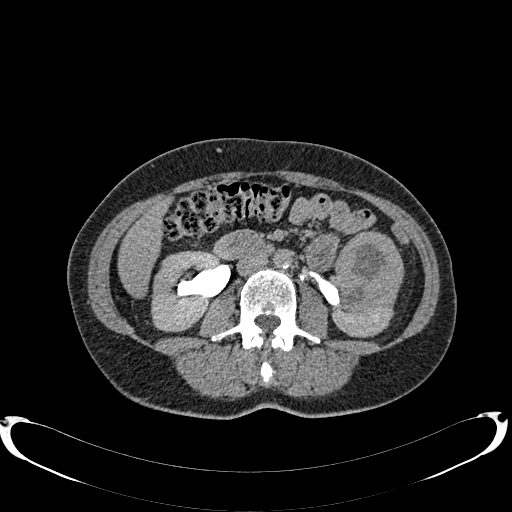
Picture 1: Axial slice of a contrast-enhanced CT (delayed phase), soft-tissue window (W 400, L 40).
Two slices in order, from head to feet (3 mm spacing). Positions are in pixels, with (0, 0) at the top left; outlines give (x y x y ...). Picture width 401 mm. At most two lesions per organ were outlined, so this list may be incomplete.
- Left renal mass: 6.2 cm in long axis, mean 50 HU; outline (363 232 375 232 389 236 402 261 403 275 396 289 376 305 363 308 350 304 343 298 335 280 335 261 349 239)
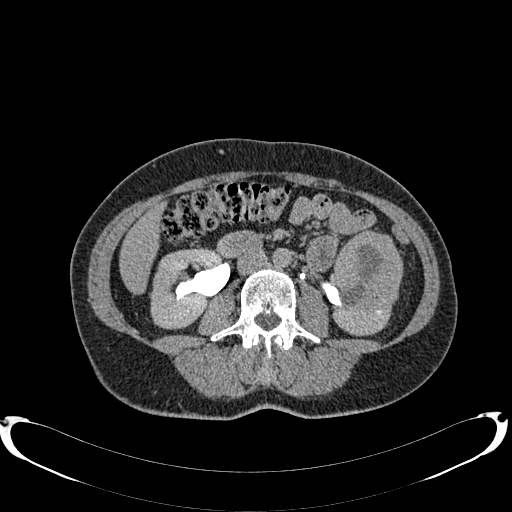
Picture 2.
- Left renal mass: 6.2 × 5.4 cm, averaging 55 HU; outline (361 233 387 234 393 240 401 259 401 281 370 306 347 302 333 276 337 253 345 242)
Pathology of the left renal mass: clear cell RCC.